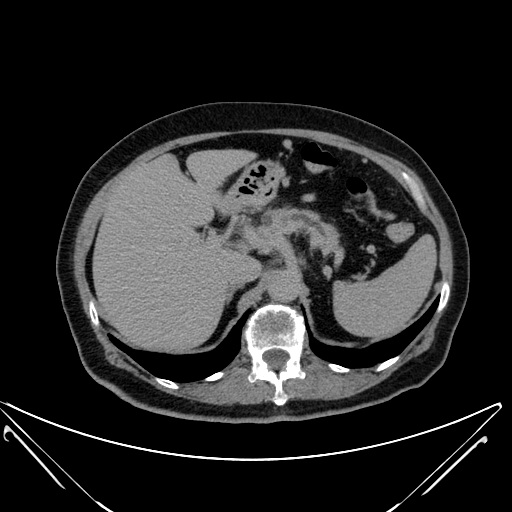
Picture 1: Contrast-enhanced CT, axial slice, soft-tissue window, mean of 3 thin slices.
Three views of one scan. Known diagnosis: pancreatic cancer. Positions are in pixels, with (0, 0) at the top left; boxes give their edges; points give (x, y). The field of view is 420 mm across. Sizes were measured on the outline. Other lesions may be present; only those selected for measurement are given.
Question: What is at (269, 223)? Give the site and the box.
Answer: Region outlined for the mass in the pancreas; box (left=261, top=213, right=272, bottom=227).
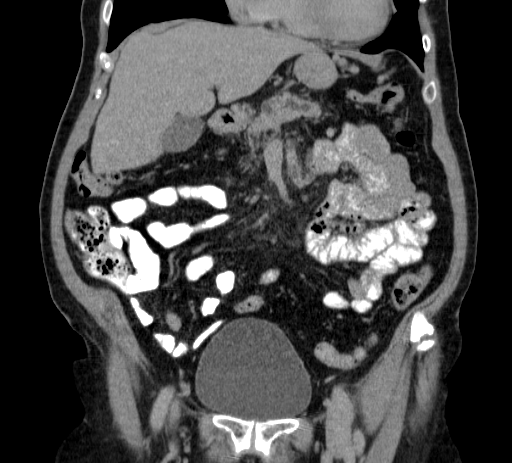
Picture 2: Contrast-enhanced CT, coronal reformat, soft-tissue window (W 350, L 50).
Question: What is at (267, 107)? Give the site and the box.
Answer: Region outlined for the mass in the pancreas; box (left=261, top=101, right=273, bottom=115).
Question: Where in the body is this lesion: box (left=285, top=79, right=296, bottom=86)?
Answer: Perigastric lymph node, 10 × 7 mm.
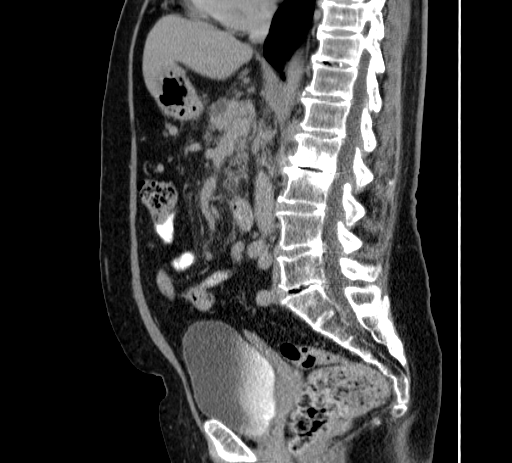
Picture 3: Sagittal reformat of a contrast-enhanced CT, soft-tissue window.
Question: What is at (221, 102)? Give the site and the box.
Answer: Region outlined for the mass in the pancreas; box (left=211, top=99, right=227, bottom=115).